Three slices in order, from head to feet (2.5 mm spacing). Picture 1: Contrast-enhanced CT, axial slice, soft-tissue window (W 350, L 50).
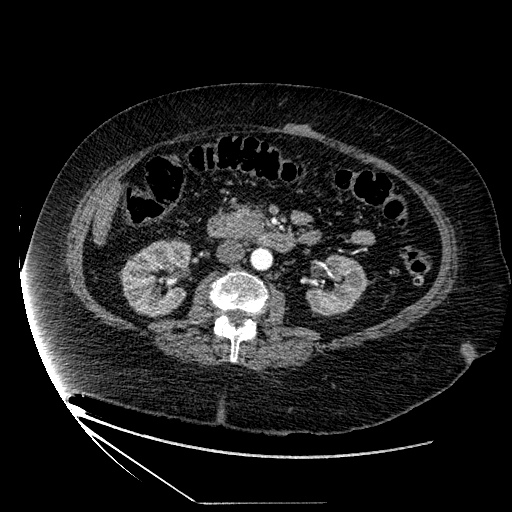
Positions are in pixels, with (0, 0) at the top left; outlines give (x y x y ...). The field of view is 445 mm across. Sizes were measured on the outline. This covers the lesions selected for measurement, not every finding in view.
[{"finding": "mass in the head of the pancreas", "details": "25 × 19 mm, about 55 HU", "outline": "(246 214 256 216 262 222 262 231 254 236 240 233 236 225 238 217)"}]
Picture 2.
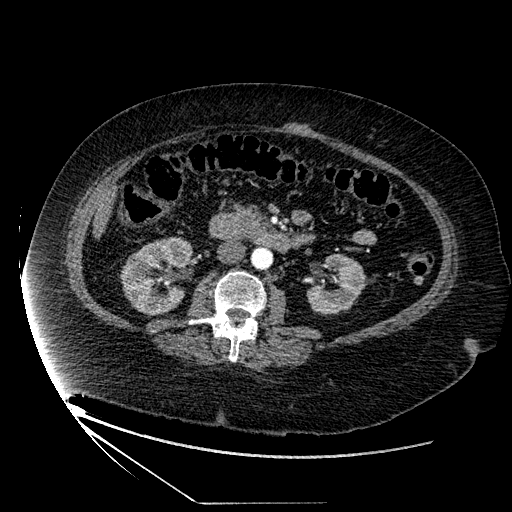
[{"finding": "mass in the head of the pancreas", "details": "29 mm in long axis, mean 55 HU", "outline": "(240 210 251 210 259 214 262 221 261 232 248 237 243 237 235 234 231 227 232 216)"}]
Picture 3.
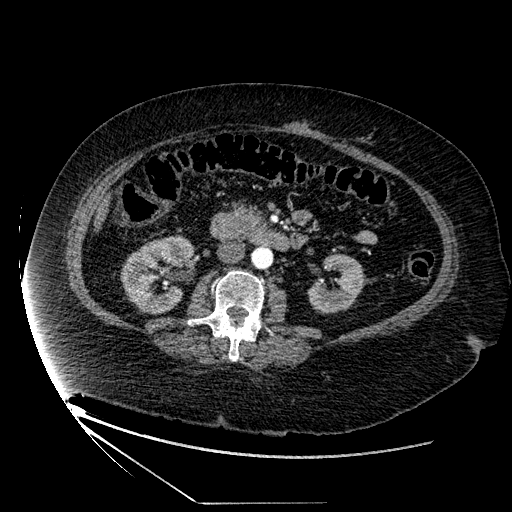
[{"finding": "mass in the head of the pancreas", "details": "33 × 26 mm, mean 55 HU", "outline": "(240 208 248 209 255 212 258 215 261 221 261 232 259 235 253 237 239 237 233 235 228 231 226 226 226 219 228 214 233 210)"}]
Pathology of the mass in the head of the pancreas: ductal adenocarcinoma of the pancreas.